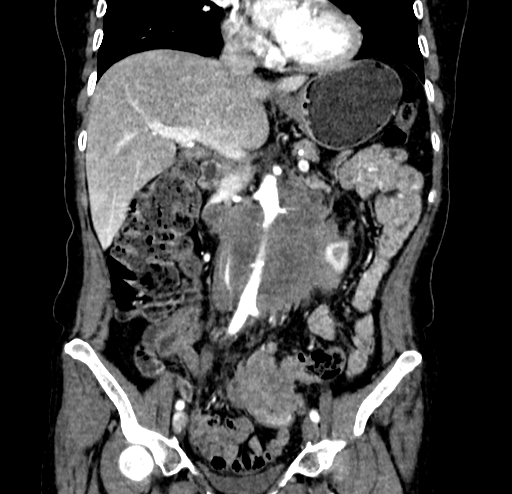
Contrast-enhanced CT, coronal reformat, soft-tissue window (W 300, L 70).
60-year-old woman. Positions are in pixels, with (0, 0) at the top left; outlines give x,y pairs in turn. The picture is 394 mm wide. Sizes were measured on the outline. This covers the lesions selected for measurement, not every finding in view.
- Pelvic mass: 52 mm in long axis; outline (240,366,281,366,291,370,294,379,292,383,296,385,293,395,281,397,292,400,252,400,246,403,233,400,230,392,234,385,239,383,234,380,236,379,235,371)
- Mass in the retroperitoneum: 104 × 97 mm; outline (290,186,304,186,309,190,321,191,322,206,326,210,323,221,334,223,339,232,338,241,329,243,323,254,327,261,334,265,338,283,316,292,321,287,310,290,308,293,313,293,306,295,301,301,282,304,267,313,256,309,259,301,256,294,258,288,245,287,242,289,244,290,237,290,227,283,226,243,223,241,231,234,229,213,241,206,257,205,263,209,278,208,279,191)
- Retroperitoneal lesion: 15 × 9 mm; outline (290,175,296,175,302,179,306,185,289,185,292,179)